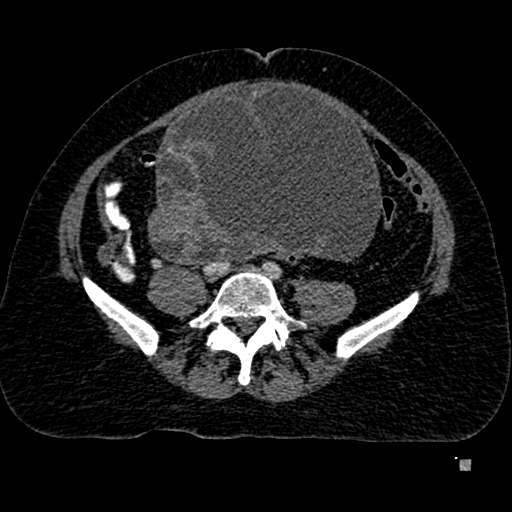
Picture 1: Axial slice of a venous-phase CT, soft-tissue window (W 450, L 110).
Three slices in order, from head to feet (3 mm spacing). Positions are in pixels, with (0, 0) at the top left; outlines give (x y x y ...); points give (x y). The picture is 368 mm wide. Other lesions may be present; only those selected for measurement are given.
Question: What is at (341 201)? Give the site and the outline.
Answer: Uterus (wall and tumor together), 17.2 × 14.3 cm, about 25 HU; outline (262 82 279 83 299 89 324 102 360 129 375 161 380 181 380 216 372 238 363 251 352 259 340 261 320 257 304 247 280 247 251 258 187 264 176 263 162 257 153 247 149 236 149 222 155 202 156 164 160 148 175 119 196 104 213 95).
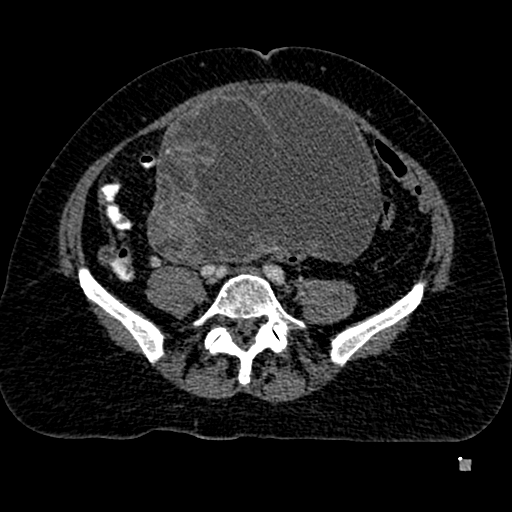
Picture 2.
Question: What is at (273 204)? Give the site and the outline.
Answer: Uterus (wall and tumor together), 17.2 × 13.4 cm, averaging 25 HU; outline (262 83 277 84 299 90 323 102 359 129 375 164 379 181 380 205 372 237 363 251 351 260 341 263 303 250 284 249 252 259 193 264 176 262 164 257 153 247 148 236 148 222 161 146 173 121 198 102 212 95 235 88).
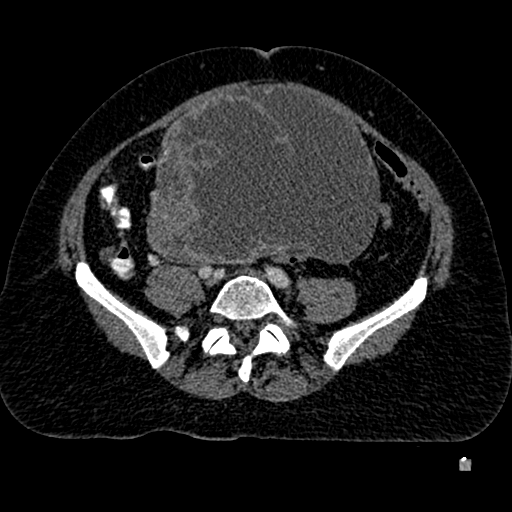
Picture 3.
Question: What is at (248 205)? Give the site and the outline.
Answer: Uterus (wall and tumor together), 17.2 cm in long axis, about 25 HU; outline (275 84 314 97 358 128 376 168 380 203 377 222 369 242 357 257 342 265 296 248 270 252 247 262 189 263 163 256 149 241 147 220 161 146 169 126 195 104 213 94 235 88).
Tissue diagnosis of the tumor in the uterus: endometrioid adenocarcinoma of the endometrium.